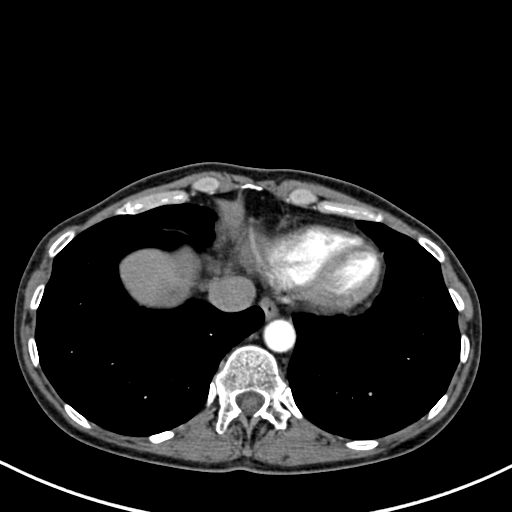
Picture 1: Contrast-enhanced CT, axial slice, soft-tissue window (W 350, L 50).
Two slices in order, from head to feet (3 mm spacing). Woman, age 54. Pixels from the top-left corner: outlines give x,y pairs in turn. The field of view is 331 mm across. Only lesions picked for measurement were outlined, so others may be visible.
[{"finding": "edge of the mass in the liver", "details": "1.8 × 1.7 cm", "outline": "(178,279,184,283,185,288,185,295,183,300,174,304,163,302,159,296,159,286,166,280)"}]
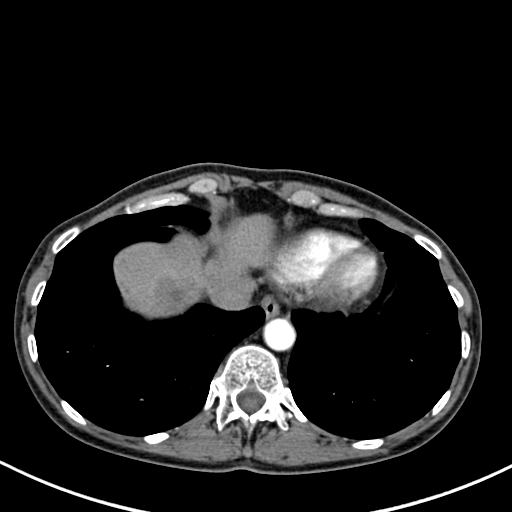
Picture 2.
[{"finding": "mass in the liver", "details": "2.6 cm in long axis, mean 50 HU", "outline": "(180,275,191,283,193,289,193,297,189,304,174,310,167,309,158,302,155,295,155,285,159,279,165,276)"}]